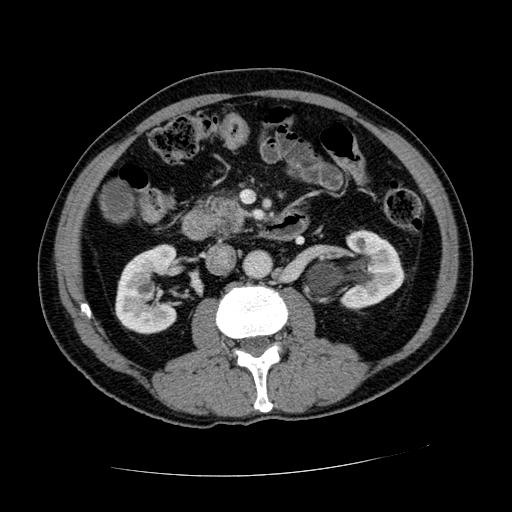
Axial slice of a CT, soft-tissue window (W 360, L 60).
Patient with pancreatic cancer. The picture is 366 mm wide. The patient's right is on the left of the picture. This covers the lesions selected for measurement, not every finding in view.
Outlined region in the pancreas: 3.2 cm in long axis, averaging 55 HU.